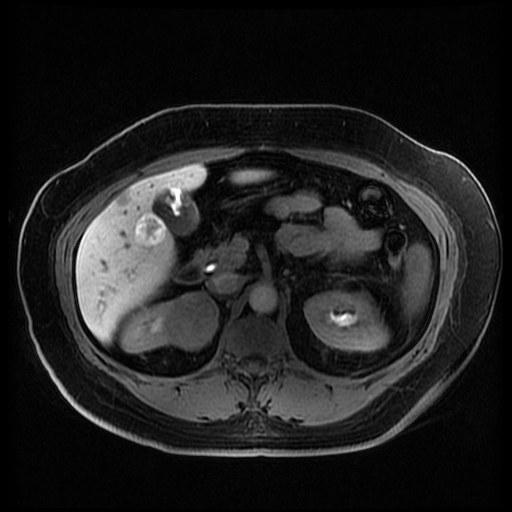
Post-contrast fat-suppressed T1-weighted MRI, axial slice.
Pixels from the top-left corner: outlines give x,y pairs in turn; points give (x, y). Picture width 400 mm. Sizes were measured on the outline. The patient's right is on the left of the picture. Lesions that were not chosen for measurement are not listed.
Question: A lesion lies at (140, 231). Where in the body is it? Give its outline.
Answer: Hepatic lesion, 2.7 × 2.5 cm; outline (148,213,155,215,161,219,164,225,165,231,163,238,154,245,143,245,136,241,134,236,134,224,141,214).
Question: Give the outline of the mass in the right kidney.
Answer: Outline (191,293,202,293,214,299,219,312,218,325,214,337,207,345,197,349,184,349,175,345,168,338,164,326,164,315,166,308,172,301), 4.8 cm in long axis.